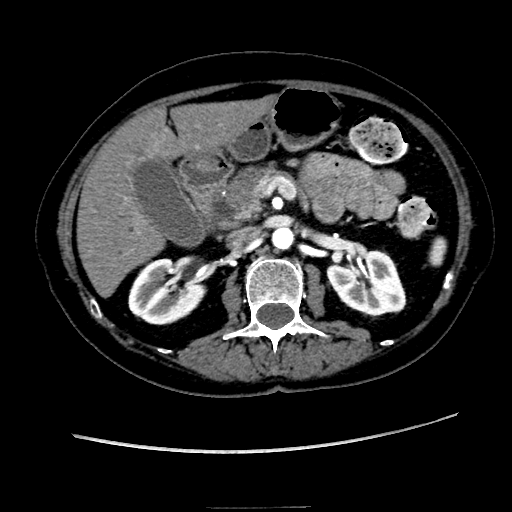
Picture 1: Arterial-phase CT, axial slice, soft-tissue window (W 300, L 70).
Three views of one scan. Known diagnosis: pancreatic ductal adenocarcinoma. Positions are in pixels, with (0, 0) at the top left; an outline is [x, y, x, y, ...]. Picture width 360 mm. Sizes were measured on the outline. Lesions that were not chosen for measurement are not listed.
The picture shows a tumor in the head of the pancreas, 4.4 cm in long axis; outline [249, 168, 262, 168, 265, 172, 255, 185, 238, 216, 232, 219, 225, 219, 215, 208, 215, 200, 234, 176].
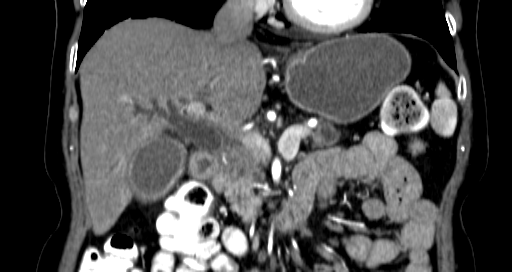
Picture 2: Contrast-enhanced CT (arterial phase), coronal reformat, soft-tissue window.
A tumor in the head of the pancreas is seen (3.3 × 3.1 cm); outline [223, 144, 243, 144, 250, 151, 253, 164, 258, 169, 250, 174, 255, 179, 215, 179, 221, 169, 217, 158, 221, 153, 227, 152].
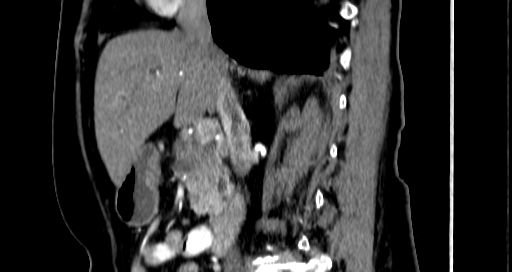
Picture 3: Arterial-phase CT, sagittal reformat, soft-tissue window.
A tumor in the head of the pancreas is seen (3.3 × 2.8 cm); outline [191, 144, 205, 144, 206, 152, 212, 153, 217, 155, 217, 159, 207, 164, 216, 172, 215, 179, 185, 179, 182, 174, 176, 169, 175, 164, 178, 159, 175, 154, 184, 150].
Whole tumor in the head of the pancreas: 4.4 × 2.0 cm across and 2.5 cm from top to bottom; volume about 11 mL.